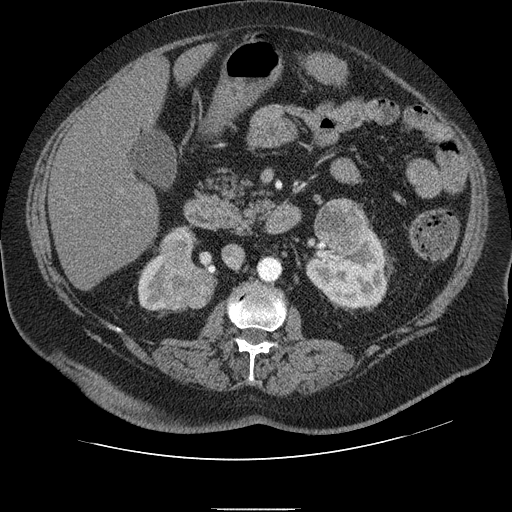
Picture 1: Axial slice of a contrast-enhanced CT, soft-tissue window (W 400, L 40).
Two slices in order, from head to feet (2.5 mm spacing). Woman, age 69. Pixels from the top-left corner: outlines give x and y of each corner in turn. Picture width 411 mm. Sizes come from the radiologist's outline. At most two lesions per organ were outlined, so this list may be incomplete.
Selected for measurement: The picture shows a mass in the right kidney, 63 × 44 mm, mean 75 HU; <outline>170 236 183 237 187 242 194 266 209 273 215 280 215 289 210 300 201 307 172 308 164 302 161 254 166 239</outline>.
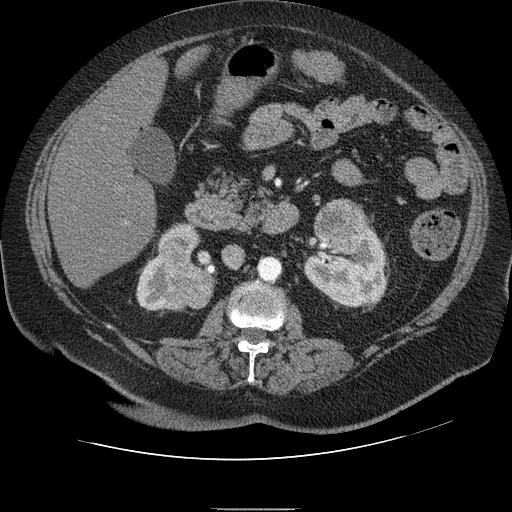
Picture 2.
Mass in the right kidney: 62 mm in long axis, averaging 85 HU; <outline>184 238 190 263 210 275 212 295 207 306 194 308 188 304 178 304 171 298 162 255 168 240</outline>.
Tissue diagnosis of the mass in the right kidney: clear cell renal cell carcinoma.